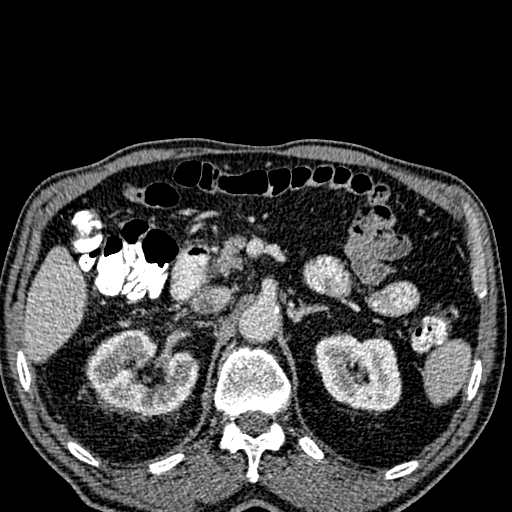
Picture 1: Axial slice of a contrast-enhanced CT (venous phase), soft-tissue window.
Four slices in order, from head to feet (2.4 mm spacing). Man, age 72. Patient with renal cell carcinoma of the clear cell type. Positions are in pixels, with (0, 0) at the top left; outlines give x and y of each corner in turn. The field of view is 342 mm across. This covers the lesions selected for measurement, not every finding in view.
- Edge of the outlined region in the right kidney: 1.9 cm in long axis; <outline>114 385 124 385 134 390 135 397 133 400 129 401 117 400 110 395 109 389</outline>
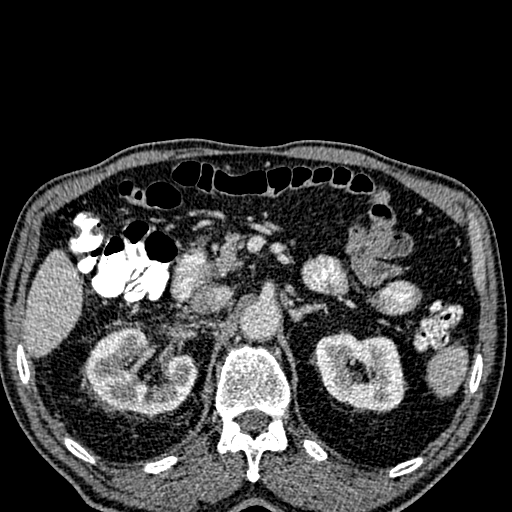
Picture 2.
- Edge of the outlined region in the right kidney (part 1 of 2): 2.4 cm in long axis; <outline>118 382 130 384 139 390 139 400 132 403 119 401 106 392 106 386</outline>
- Edge of the outlined region in the right kidney (part 2 of 2): 1.9 × 0.8 cm; <outline>181 312 184 316 183 325 177 335 170 337 167 335 167 330 176 314</outline>
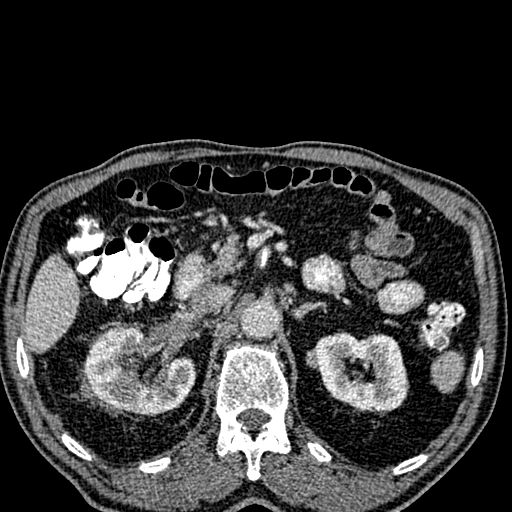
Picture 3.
- Edge of the outlined region in the right kidney (part 1 of 3): 1.5 cm in long axis; <outline>113 339 117 340 117 343 111 350 104 353 100 353 102 344</outline>
- Edge of the outlined region in the right kidney (part 2 of 3): 3.0 × 1.6 cm; <outline>114 380 134 382 145 389 145 400 142 404 136 405 121 402 108 395 103 389 103 384</outline>
- Edge of the outlined region in the right kidney (part 3 of 3): 4.2 × 1.5 cm; <outline>186 310 193 313 195 320 191 329 171 339 140 349 143 338 156 324 178 311</outline>
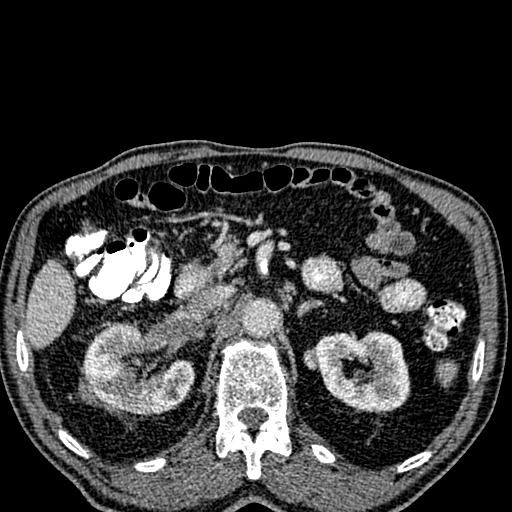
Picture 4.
- Outlined region in the right kidney (part 1 of 3): 2.6 × 1.9 cm; <outline>111 331 121 331 124 333 127 342 126 351 113 363 101 364 96 356 96 349 99 341</outline>
- Outlined region in the right kidney (part 2 of 3): 3.7 × 1.8 cm; <outline>116 377 138 380 151 388 151 400 146 406 142 407 125 404 100 388 100 381</outline>
- Outlined region in the right kidney (part 3 of 3): 4.8 cm in long axis; <outline>183 308 196 310 198 322 188 337 149 352 138 352 135 349 135 343 173 311</outline>